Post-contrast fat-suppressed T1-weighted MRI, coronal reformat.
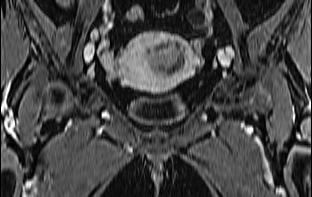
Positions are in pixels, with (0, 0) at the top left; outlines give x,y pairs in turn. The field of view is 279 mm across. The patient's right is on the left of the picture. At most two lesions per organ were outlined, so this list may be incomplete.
The picture shows the uterus with the tumor inside it, 77 mm in long axis; outline (143,31,168,31,185,38,201,60,199,69,187,80,166,93,139,91,116,73,118,60,127,43). Region outlined as a left pelvic lymph node: outline (193,7,197,7,199,9,202,9,204,12,205,17,204,21,200,26,195,26,189,24,187,19,187,14,191,10).
The tumor in the uterus proved to be endometrial carcinoma, endometrioid type.